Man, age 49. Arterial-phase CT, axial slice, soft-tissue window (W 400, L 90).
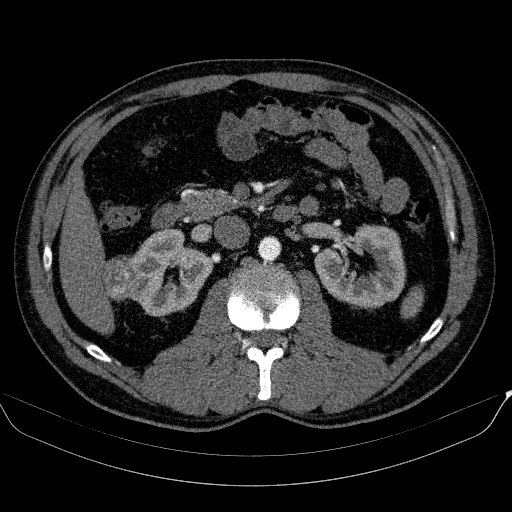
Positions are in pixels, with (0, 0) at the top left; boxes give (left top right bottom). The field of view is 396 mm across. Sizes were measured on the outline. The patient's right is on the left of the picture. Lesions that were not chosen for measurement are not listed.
FINDINGS: A right renal mass is seen (3.6 × 3.2 cm, about 70 HU); box (102 255 144 300).
IMPRESSION: Tissue diagnosis of the right renal mass: renal cell carcinoma of the clear cell type.